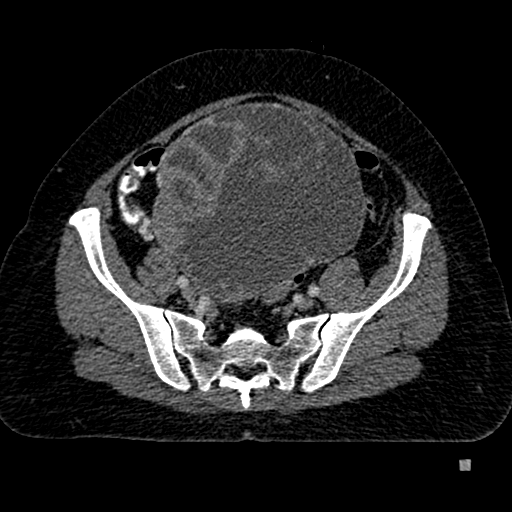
Picture 1: Axial slice of a contrast-enhanced CT (venous phase), soft-tissue window.
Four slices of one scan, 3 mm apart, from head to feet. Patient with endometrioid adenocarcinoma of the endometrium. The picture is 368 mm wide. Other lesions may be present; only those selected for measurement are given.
The picture shows the uterus (wall and tumor together), 153 × 148 mm.
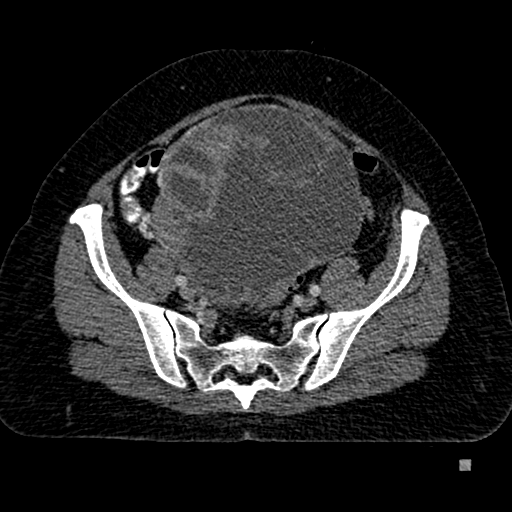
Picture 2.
The picture shows the uterus (wall and tumor together), 152 mm in long axis.
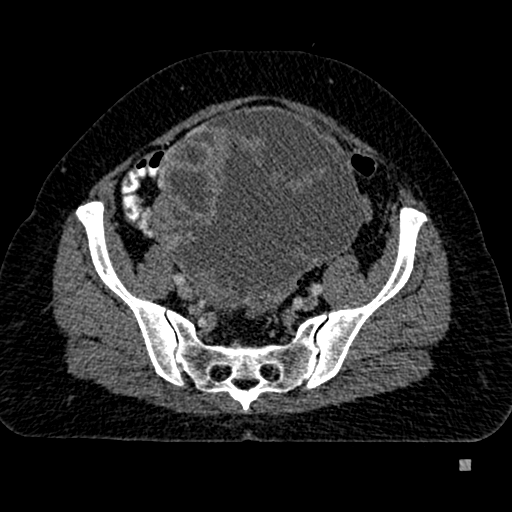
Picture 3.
Uterus (wall and tumor together): 153 mm in long axis.
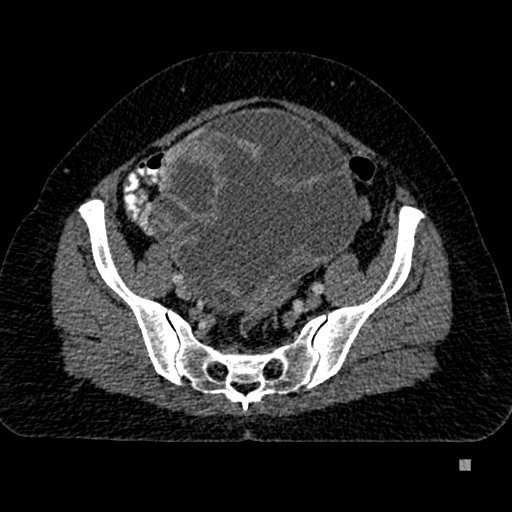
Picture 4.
Uterus (wall and tumor together): 157 mm in long axis.